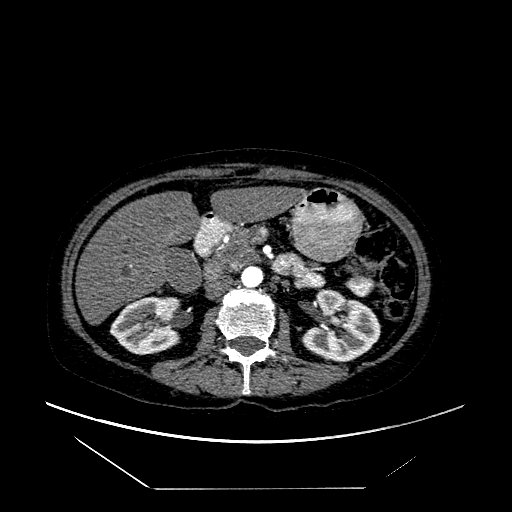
Picture 1: Arterial-phase CT, axial slice, soft-tissue window (W 300, L 70).
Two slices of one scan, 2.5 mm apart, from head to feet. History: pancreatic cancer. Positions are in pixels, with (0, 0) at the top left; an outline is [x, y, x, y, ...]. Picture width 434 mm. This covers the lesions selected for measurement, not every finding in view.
The picture shows a mass in the pancreas, 3.5 × 3.1 cm, averaging 60 HU; outline [243, 232, 246, 235, 249, 244, 255, 251, 254, 258, 247, 264, 237, 269, 222, 265, 216, 258, 215, 254, 216, 249, 226, 244, 233, 233].
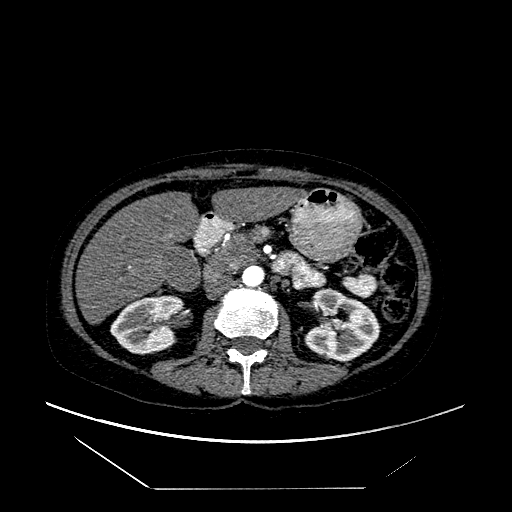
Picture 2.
Mass in the pancreas: 4.1 × 3.1 cm, mean 60 HU; outline [237, 234, 260, 249, 260, 254, 244, 268, 235, 271, 228, 270, 216, 264, 213, 255, 217, 246, 223, 244, 231, 235].